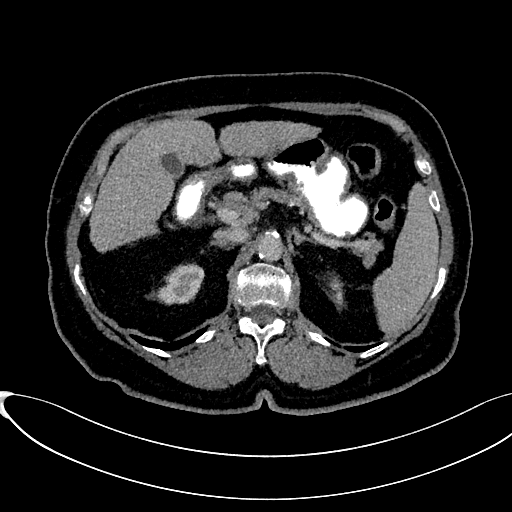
Picture 1: Axial slice of a contrast-enhanced CT (venous phase), soft-tissue window.
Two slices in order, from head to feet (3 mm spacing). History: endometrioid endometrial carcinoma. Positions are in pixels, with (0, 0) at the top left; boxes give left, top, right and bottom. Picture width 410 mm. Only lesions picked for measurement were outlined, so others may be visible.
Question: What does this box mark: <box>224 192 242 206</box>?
Answer: Perihepatic lymph node, 16 × 12 mm.
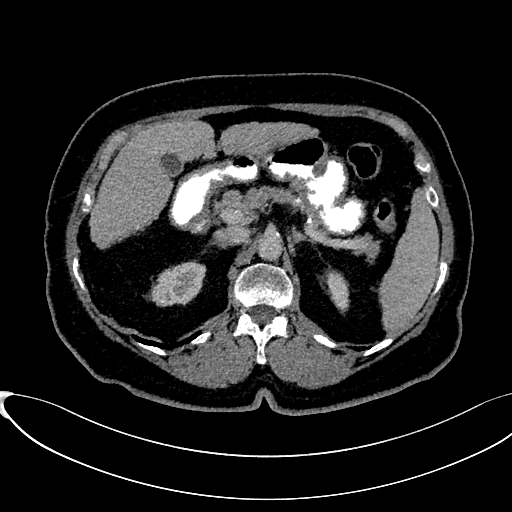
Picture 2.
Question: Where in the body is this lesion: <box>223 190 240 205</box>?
Answer: Perihepatic lymph node, 15 × 11 mm.